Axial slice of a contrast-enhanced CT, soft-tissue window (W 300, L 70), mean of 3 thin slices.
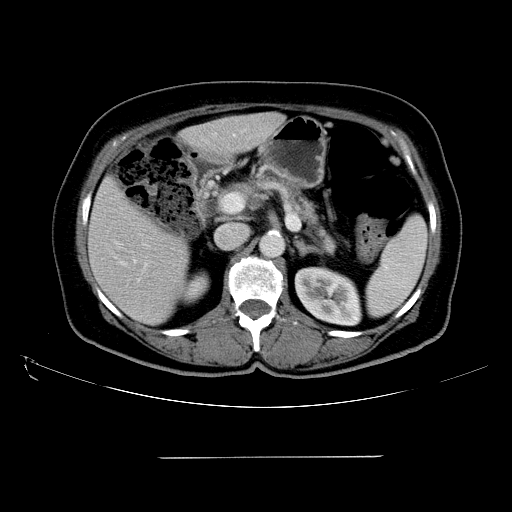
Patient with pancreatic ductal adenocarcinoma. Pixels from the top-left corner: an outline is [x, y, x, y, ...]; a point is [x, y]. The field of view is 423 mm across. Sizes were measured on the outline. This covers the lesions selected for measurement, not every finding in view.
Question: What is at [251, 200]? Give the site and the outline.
Answer: Mesenteric lymph node, 26 × 9 mm, about 80 HU; outline [234, 183, 245, 183, 250, 185, 257, 198, 257, 201, 252, 204, 248, 203, 247, 195, 232, 188, 231, 185].